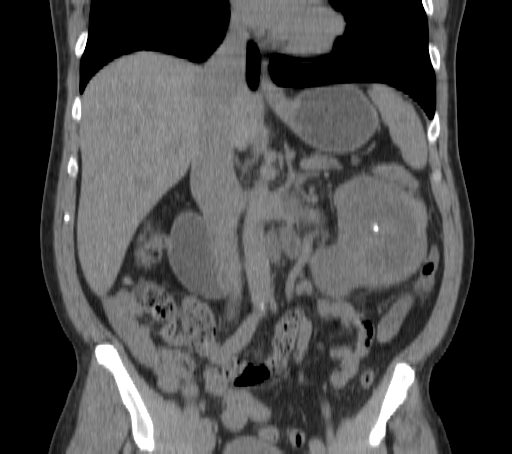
Coronal reformat of a CT without IV contrast, soft-tissue window (W 400, L 40).
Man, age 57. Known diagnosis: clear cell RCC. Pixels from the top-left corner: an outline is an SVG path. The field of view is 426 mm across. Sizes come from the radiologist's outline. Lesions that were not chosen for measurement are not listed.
A tumor in the left kidney is seen (98 × 79 mm, about 25 HU); outline M352 177H385L399 187L413 191L424 206L426 214L425 250L418 269L398 283L381 290L377 287H367L353 280L341 270L338 257L339 253L335 242L338 232L337 210L334 195L337 187Z.